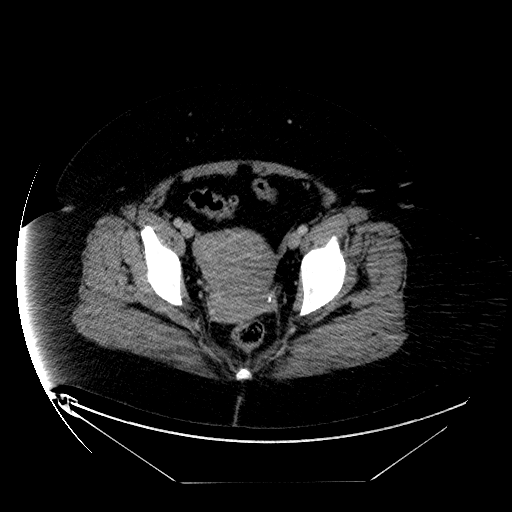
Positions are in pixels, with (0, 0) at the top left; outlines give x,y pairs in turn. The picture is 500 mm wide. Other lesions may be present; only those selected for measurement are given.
Measured lesion:
- Uterine tumor: 38 mm in long axis, about 65 HU; outline (234,238,245,238,250,239,255,244,256,246,256,253,249,267,237,275,233,274,231,270,227,254,227,246,228,242)
The uterine tumor proved to be endometrioid adenocarcinoma of the endometrium.
Contrast-enhanced CT, axial slice, soft-tissue window (W 300, L 70).